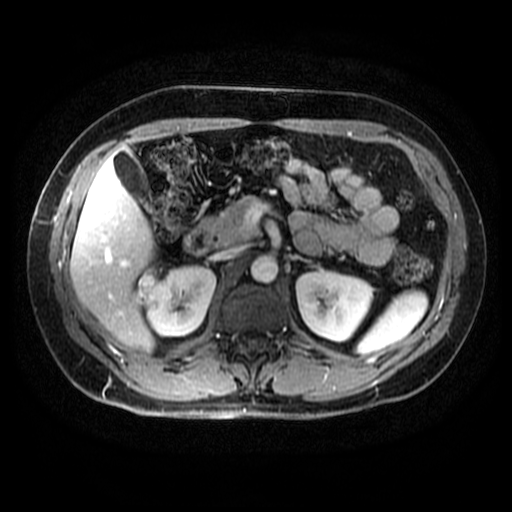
Picture 1: Axial slice of a post-contrast fat-suppressed T1-weighted MRI.
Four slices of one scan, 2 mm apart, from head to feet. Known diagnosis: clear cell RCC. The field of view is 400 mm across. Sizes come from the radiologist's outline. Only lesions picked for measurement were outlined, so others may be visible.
- Tumor in the right kidney: 3.8 × 2.0 cm
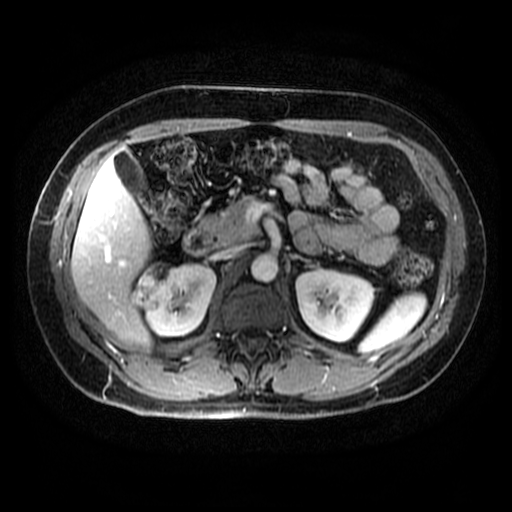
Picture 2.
- Tumor in the right kidney: 4.1 cm in long axis
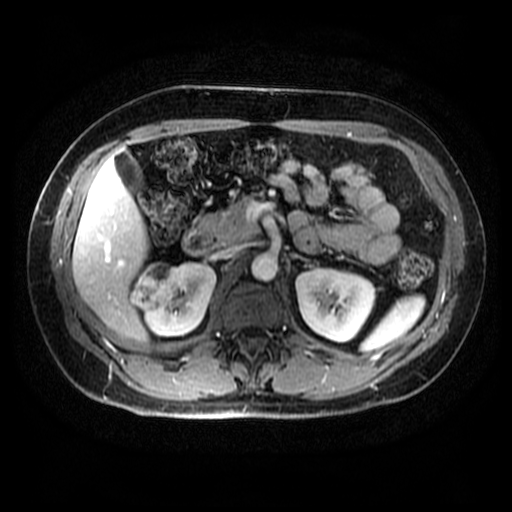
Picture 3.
- Tumor in the right kidney: 4.2 cm in long axis
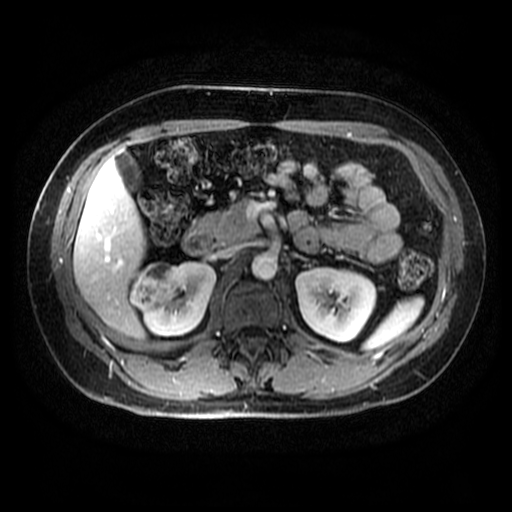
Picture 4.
- Tumor in the right kidney: 4.2 × 2.9 cm